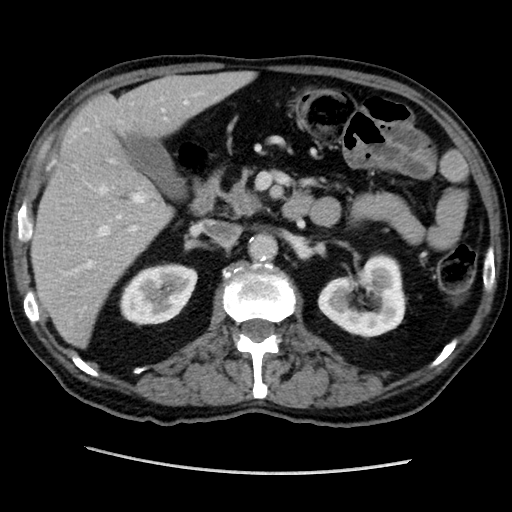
Picture 1: Contrast-enhanced CT, axial slice, soft-tissue window (W 360, L 60).
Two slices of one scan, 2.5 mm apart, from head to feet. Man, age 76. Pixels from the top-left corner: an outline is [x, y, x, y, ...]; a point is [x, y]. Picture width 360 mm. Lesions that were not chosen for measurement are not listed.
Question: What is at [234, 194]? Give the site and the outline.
Answer: Pancreatic mass, 26 × 19 mm, mean 65 HU; outline [236, 183, 244, 183, 259, 200, 260, 211, 250, 214, 240, 214, 233, 212, 229, 200, 229, 193, 231, 186].
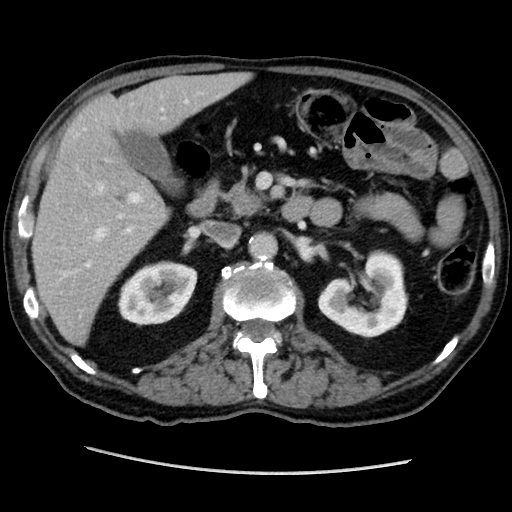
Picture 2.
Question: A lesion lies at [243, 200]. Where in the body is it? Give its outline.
Answer: Pancreatic mass, 25 × 20 mm, about 70 HU; outline [237, 183, 244, 184, 257, 194, 260, 201, 260, 207, 246, 215, 237, 214, 230, 197, 231, 187].